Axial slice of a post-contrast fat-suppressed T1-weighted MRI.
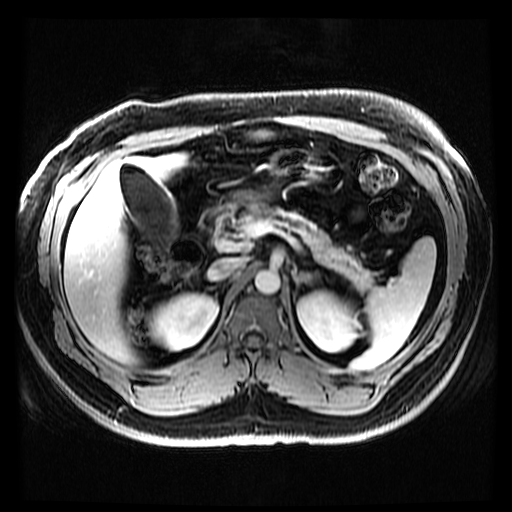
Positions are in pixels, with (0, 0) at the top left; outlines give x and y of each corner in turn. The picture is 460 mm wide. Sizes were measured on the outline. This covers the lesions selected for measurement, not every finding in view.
The picture shows a retroperitoneal lymph node, 1.1 cm in short axis; <outline>220 238 231 241 251 242 253 243 253 246 252 249 247 252 226 252 219 251 216 249 215 247 215 241 215 239</outline>.